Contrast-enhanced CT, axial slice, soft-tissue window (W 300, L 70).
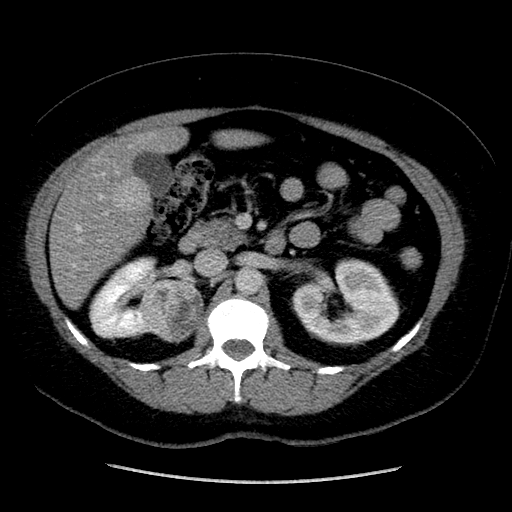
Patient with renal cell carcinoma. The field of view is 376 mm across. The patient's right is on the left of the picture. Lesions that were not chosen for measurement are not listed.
| Finding | Details |
|---|---|
| Hepatic lesion | 29 × 22 mm |
| Right renal mass | 49 × 48 mm |